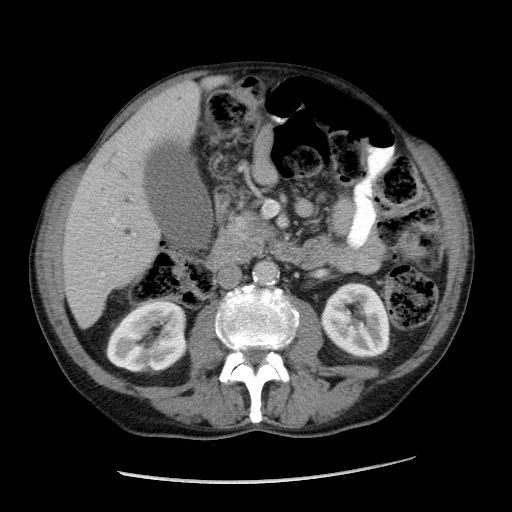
Picture 1: Contrast-enhanced CT, axial slice, soft-tissue window (W 350, L 50).
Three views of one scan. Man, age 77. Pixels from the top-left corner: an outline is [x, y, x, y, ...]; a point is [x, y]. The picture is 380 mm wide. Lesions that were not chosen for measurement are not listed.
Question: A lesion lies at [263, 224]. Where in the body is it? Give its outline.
Answer: Pancreatic head mass, 3.0 × 1.7 cm; outline [244, 212, 252, 212, 265, 219, 276, 229, 277, 233, 276, 236, 271, 239, 268, 239, 265, 238, 263, 234, 256, 236, 250, 236, 244, 234].
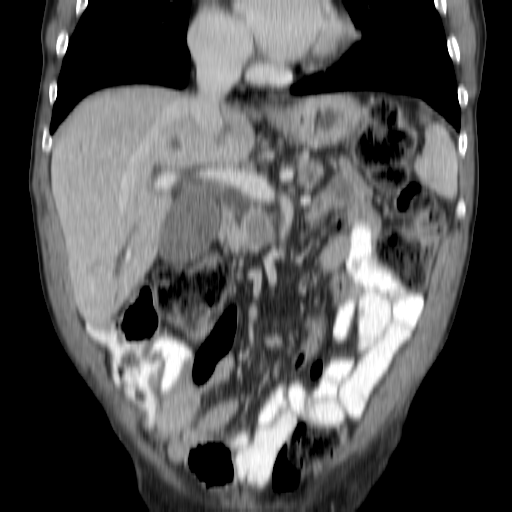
Picture 2: Coronal reformat of a contrast-enhanced CT, soft-tissue window (W 350, L 50).
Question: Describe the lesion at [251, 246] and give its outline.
Answer: Pancreatic head mass, 3.7 × 2.3 cm; outline [256, 205, 264, 206, 263, 217, 269, 226, 271, 234, 275, 237, 274, 241, 268, 243, 258, 252, 246, 252, 244, 251, 243, 243, 245, 236, 249, 234, 247, 223, 252, 206].
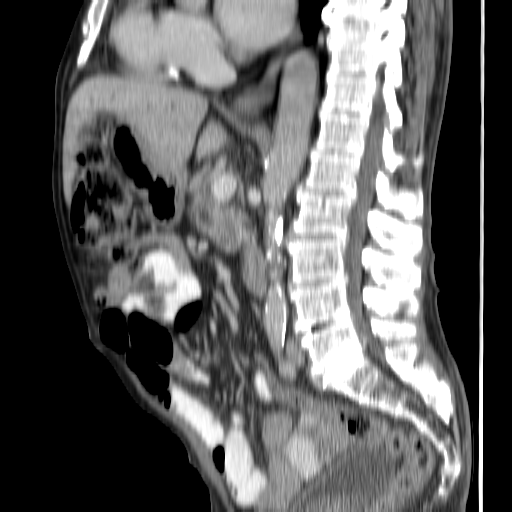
Picture 3: Contrast-enhanced CT, sagittal reformat, soft-tissue window.
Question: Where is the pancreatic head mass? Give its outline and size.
Answer: Outline [225, 205, 233, 206, 231, 215, 235, 223, 233, 234, 237, 241, 240, 244, 237, 251, 234, 252, 225, 251, 214, 241, 223, 227, 221, 207], 3.6 cm in long axis.
In three dimensions the pancreatic head mass is 3.0 × 1.7 cm across and 3.5 cm from top to bottom, with a volume near 5.5 mL.
The pancreatic head mass proved to be pancreatic ductal adenocarcinoma.